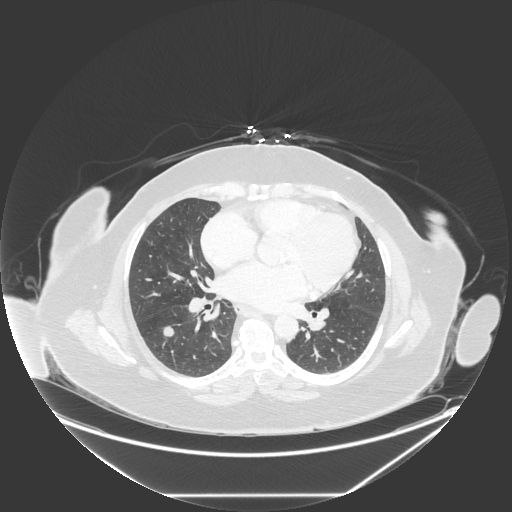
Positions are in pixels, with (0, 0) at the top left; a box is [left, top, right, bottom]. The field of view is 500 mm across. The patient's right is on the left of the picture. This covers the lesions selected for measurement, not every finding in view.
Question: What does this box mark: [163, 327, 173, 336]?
Answer: Metastasis in the right lung, 1.1 × 1.0 cm.
Axial slice of a CT through the chest, lung window (W 1500, L −600).